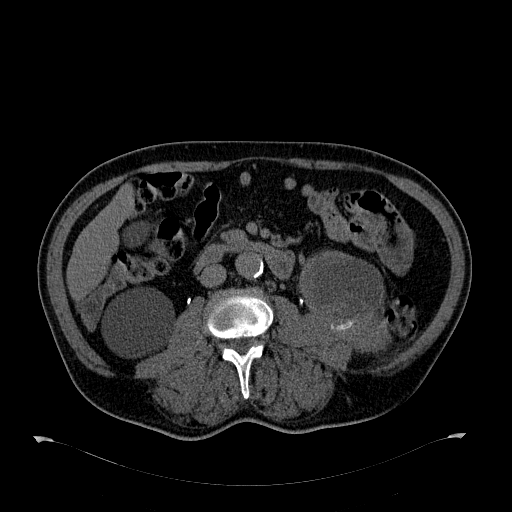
Picture 1: Axial slice of a delayed-phase CT, soft-tissue window (W 450, L 110), mean of 3 thin slices.
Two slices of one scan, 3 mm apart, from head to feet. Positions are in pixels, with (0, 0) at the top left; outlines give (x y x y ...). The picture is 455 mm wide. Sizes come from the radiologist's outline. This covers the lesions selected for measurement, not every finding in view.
[{"finding": "mass in the left kidney", "details": "105 × 68 mm, about 30 HU", "outline": "(333 249 368 261 379 270 384 287 383 311 391 328 385 349 361 349 354 346 305 304 298 292 299 275 308 258)"}]
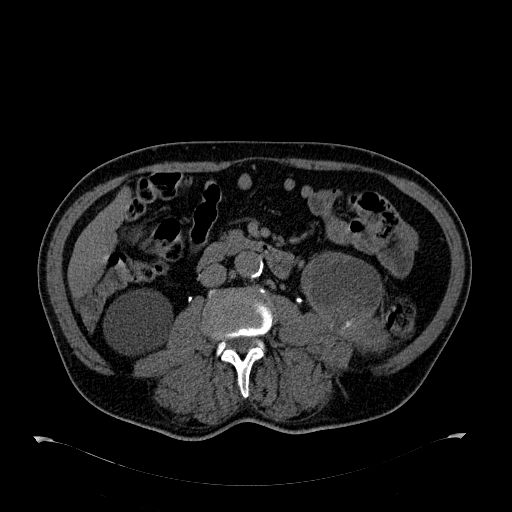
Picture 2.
[{"finding": "mass in the left kidney", "details": "96 × 64 mm, averaging 25 HU", "outline": "(330 251 341 252 368 263 376 271 382 287 381 309 386 324 377 344 359 345 345 338 304 298 301 292 301 276 303 268 311 259)"}]
Pathology of the mass in the left kidney: clear cell renal cell carcinoma.